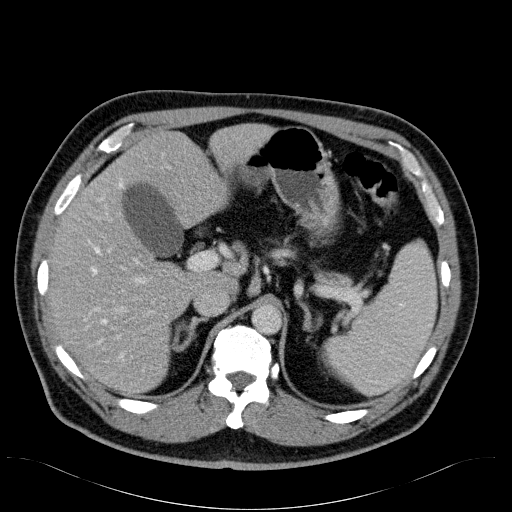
Picture 1: Contrast-enhanced CT, axial slice, soft-tissue window (W 350, L 50).
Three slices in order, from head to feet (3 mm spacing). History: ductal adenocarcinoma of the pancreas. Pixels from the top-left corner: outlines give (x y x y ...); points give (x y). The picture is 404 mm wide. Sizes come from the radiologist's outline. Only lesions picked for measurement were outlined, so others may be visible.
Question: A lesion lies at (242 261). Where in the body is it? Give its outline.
Answer: Lymph node, 19 mm in short axis; outline (239 240 243 240 247 241 249 245 249 265 248 270 245 274 238 276 234 276 224 272 223 270 223 265 225 261 233 261 235 259 237 253 235 247 236 243).
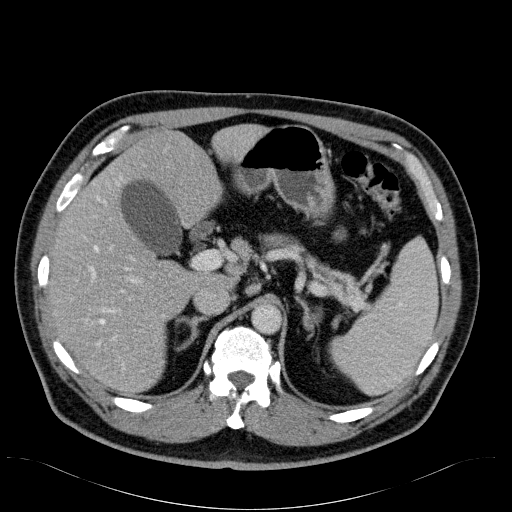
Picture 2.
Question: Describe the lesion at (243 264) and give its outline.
Answer: Lymph node, 27 × 17 mm; outline (240 236 244 236 249 237 252 242 252 252 250 263 246 267 239 269 232 265 230 259 235 254 234 242 235 239).
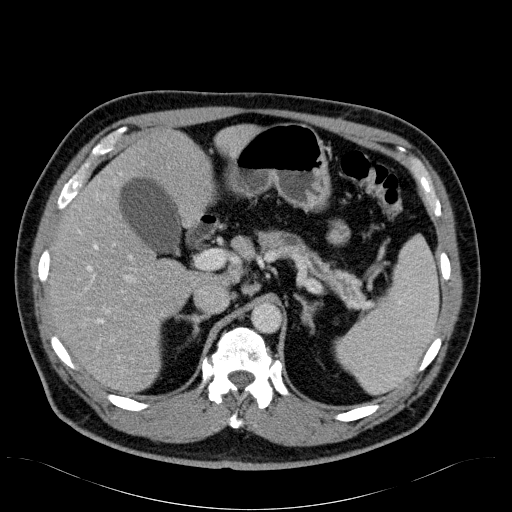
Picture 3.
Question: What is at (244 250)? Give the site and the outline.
Answer: Lymph node, 15 mm in short axis; outline (241 235 250 237 253 244 252 256 247 260 244 260 237 254 232 243 234 237).
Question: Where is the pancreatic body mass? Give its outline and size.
Answer: Outline (267 227 276 230 287 229 299 234 304 241 297 247 283 244 263 248 259 240 259 233 261 229), 37 × 17 mm.